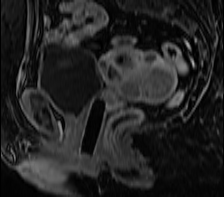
TECHNIQUE: Post-contrast fat-suppressed T1-weighted MRI, sagittal reformat.
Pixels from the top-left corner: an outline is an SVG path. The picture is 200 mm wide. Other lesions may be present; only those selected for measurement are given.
FINDINGS: Tumor-bearing uterus: 78 × 52 mm; outline M113 47H137L143 51L152 49L164 56L175 68L177 84L173 93L163 102H128L119 111L108 113L106 110L108 103L101 98L93 97L102 93L106 84L98 67L100 56Z.
IMPRESSION: Tissue diagnosis of the tumor in the uterus: endometrial carcinoma, endometrioid type.